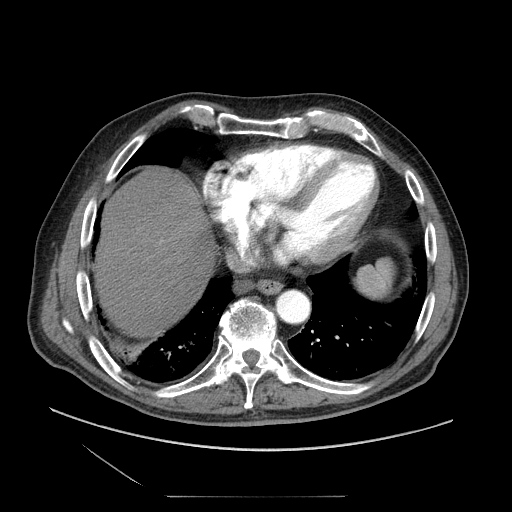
Axial slice of an arterial-phase CT, soft-tissue window (W 400, L 50).
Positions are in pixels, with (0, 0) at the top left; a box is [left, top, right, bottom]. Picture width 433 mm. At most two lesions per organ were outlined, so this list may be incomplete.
Selected for measurement: A mediastinal lymph node is seen (2.1 × 1.2 cm, averaging 15 HU); box [232, 279, 255, 294].